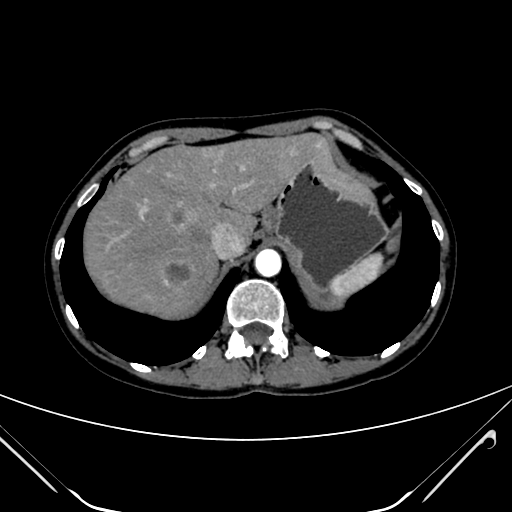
Picture 1: Axial slice of a contrast-enhanced CT, soft-tissue window.
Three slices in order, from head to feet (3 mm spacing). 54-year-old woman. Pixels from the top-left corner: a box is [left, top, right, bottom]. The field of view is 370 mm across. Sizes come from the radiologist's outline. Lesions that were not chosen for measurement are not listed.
The picture shows a hepatic lesion, 22 × 19 mm; box [164, 260, 192, 285].
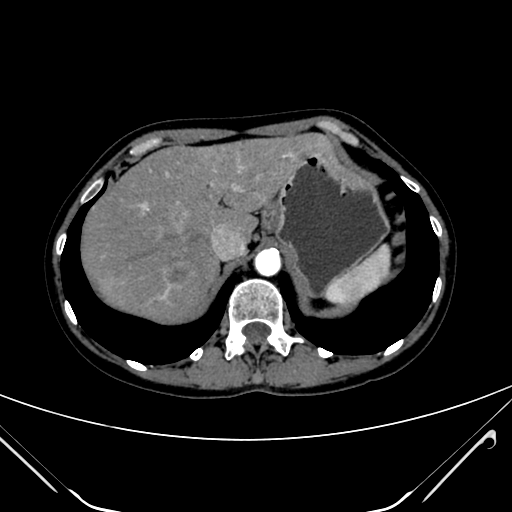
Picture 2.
Hepatic lesion: 18 mm in long axis; box [166, 264, 189, 284].
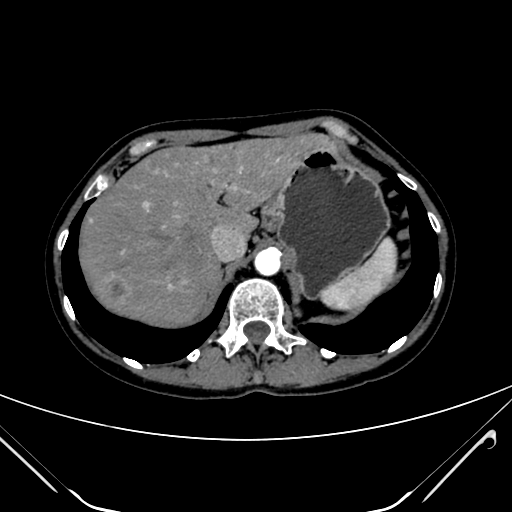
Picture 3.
The edge of the hepatic lesion is seen (9 × 8 mm); box [170, 275, 181, 285].